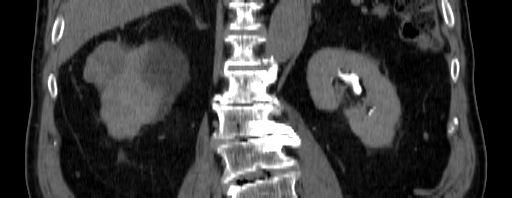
Contrast-enhanced CT (delayed phase), coronal reformat, soft-tissue window (W 450, L 110).
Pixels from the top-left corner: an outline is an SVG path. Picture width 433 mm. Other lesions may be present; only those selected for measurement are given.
- Tumor in the right kidney: 45 × 34 mm, averaging 55 HU; outline M104 41H118L121 42V46L125 50L127 63L119 81L111 88H102L93 83L85 81L83 71L87 59L94 48Z
The tumor in the right kidney proved to be clear cell RCC.